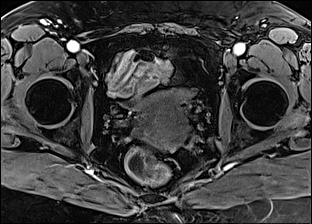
Picture 1: Post-contrast fat-suppressed T1-weighted MRI, axial slice.
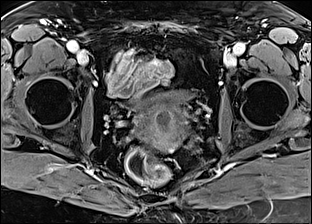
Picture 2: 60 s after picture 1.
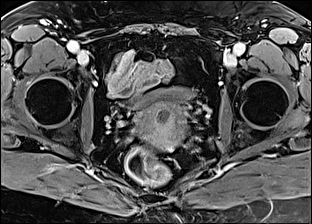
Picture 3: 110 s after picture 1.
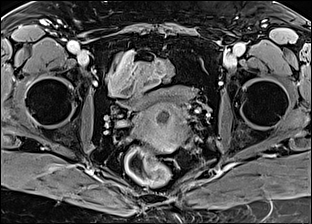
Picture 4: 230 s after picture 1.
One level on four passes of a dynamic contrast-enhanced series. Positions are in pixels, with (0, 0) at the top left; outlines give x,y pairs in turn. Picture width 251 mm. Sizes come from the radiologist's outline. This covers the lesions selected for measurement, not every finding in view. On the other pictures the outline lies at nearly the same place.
- Uterus with the tumor inside it: 43 × 40 mm; outline (160,102,176,105,183,114,188,128,188,133,181,144,169,153,159,150,141,139,135,131,137,118,140,112)
Compared with picture 1, the uterus with the tumor inside it has a signal of 1.6× on picture 2, 1.8× on picture 3 and 1.9× on picture 4.
The tumor in the uterus proved to be endometrioid adenocarcinoma of the endometrium.